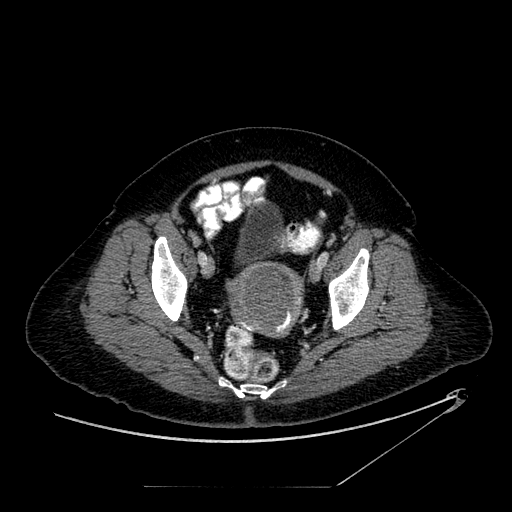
Contrast-enhanced CT, axial slice, soft-tissue window (W 400, L 90).
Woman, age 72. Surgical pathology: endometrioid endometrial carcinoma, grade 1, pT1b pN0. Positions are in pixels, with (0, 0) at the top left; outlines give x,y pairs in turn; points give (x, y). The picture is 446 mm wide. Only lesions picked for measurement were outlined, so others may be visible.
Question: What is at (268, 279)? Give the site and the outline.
Answer: Tumor-bearing uterus, 70 mm in long axis, about 75 HU; outline (262,262,278,263,296,272,303,281,302,300,297,317,289,332,282,337,273,338,236,324,232,316,231,281,239,272,251,265).